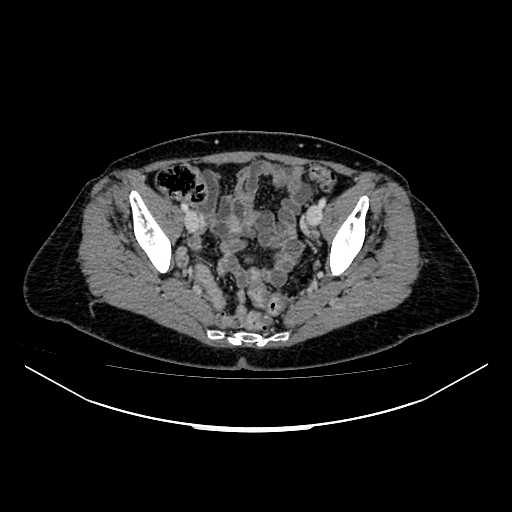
Picture 1: Contrast-enhanced CT (venous phase), axial slice, soft-tissue window, mean of 3 thin slices.
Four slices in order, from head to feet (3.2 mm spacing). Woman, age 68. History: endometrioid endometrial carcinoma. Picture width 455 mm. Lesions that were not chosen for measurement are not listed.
- Edge of the uterus: 12 mm in long axis
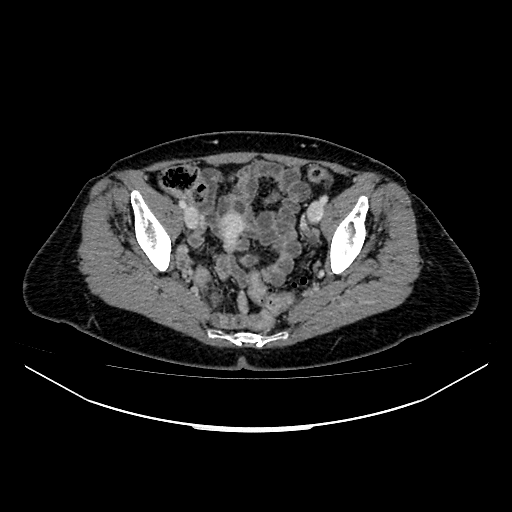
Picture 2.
- Edge of the uterus: 36 × 22 mm
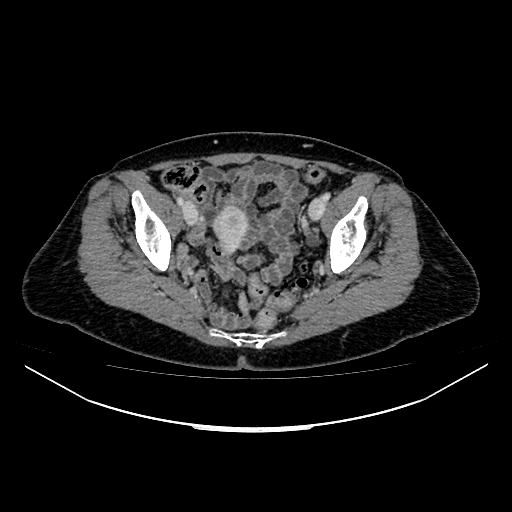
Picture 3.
- Outer part of the uterus: 43 × 31 mm
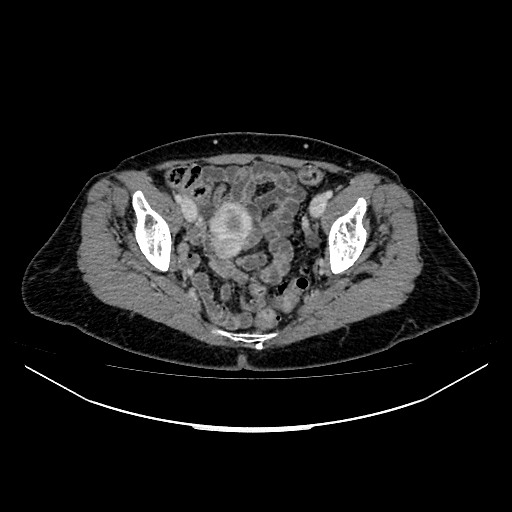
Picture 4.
- Uterus: 51 mm in long axis